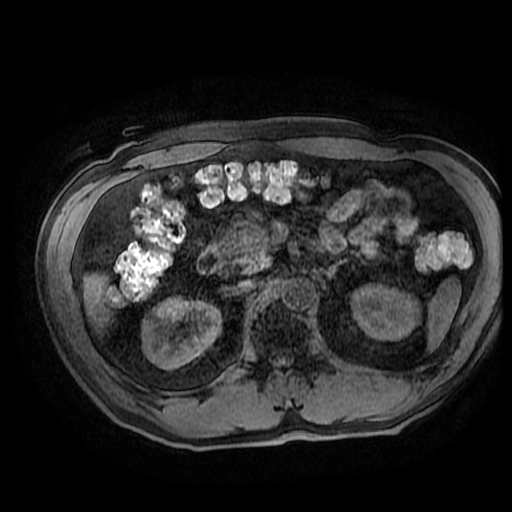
Picture 1: Axial slice of a fat-suppressed T1-weighted MRI.
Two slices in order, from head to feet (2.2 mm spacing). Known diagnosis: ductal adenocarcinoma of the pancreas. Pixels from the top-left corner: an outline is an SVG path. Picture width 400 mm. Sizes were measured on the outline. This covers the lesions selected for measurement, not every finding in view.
- Tumor in the head of the pancreas: 38 × 25 mm; outline M241 221H252L262 226L264 239L253 251L235 256H227L220 250L219 240L232 224Z
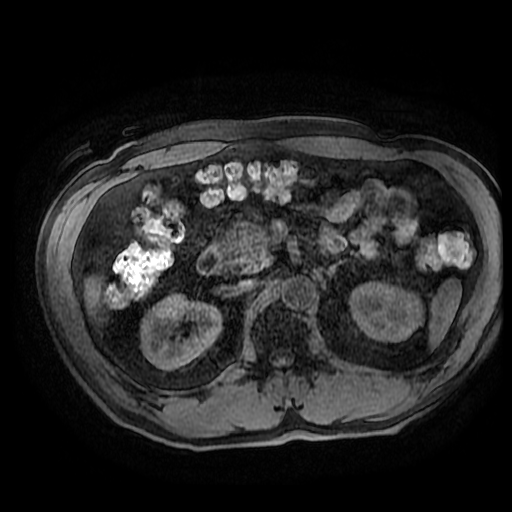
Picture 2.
- Tumor in the head of the pancreas: 38 × 23 mm; outline M249 222L259 227L263 234V238L258 246L231 257L223 256L219 253L218 249L219 240L224 232L236 224Z